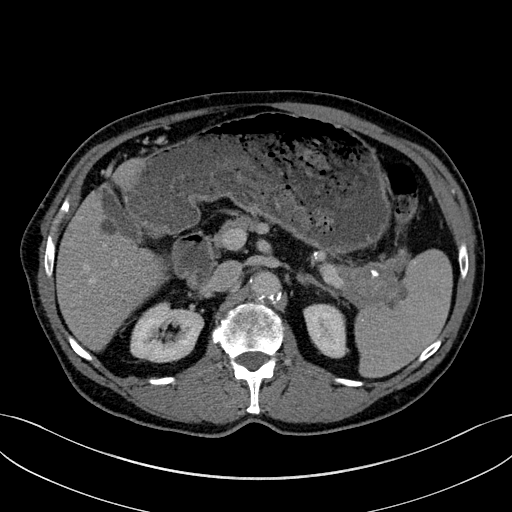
Picture 1: Venous-phase CT, axial slice, soft-tissue window (W 400, L 90).
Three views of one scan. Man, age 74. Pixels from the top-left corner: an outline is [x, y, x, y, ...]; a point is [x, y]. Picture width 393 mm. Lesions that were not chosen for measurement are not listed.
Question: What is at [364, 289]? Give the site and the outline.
Answer: Tumor in the tail of the pancreas, 6.2 cm in long axis, about 70 HU; outline [401, 246, 408, 249, 411, 256, 405, 268, 397, 274, 407, 294, 406, 298, 397, 301, 394, 308, 378, 303, 360, 309, 341, 293, 344, 283, 335, 267, 336, 264, 360, 268, 367, 263, 380, 263, 392, 257].
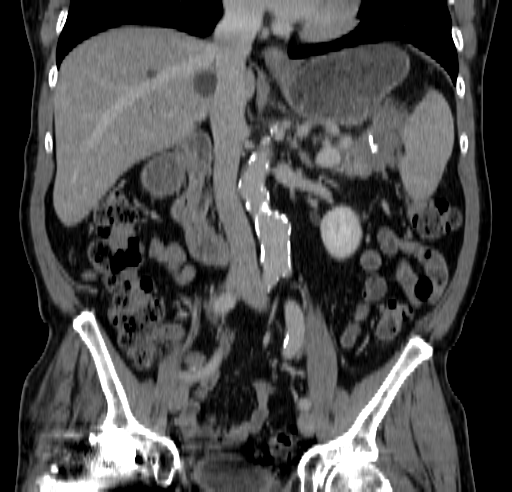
Picture 2: Coronal reformat of a venous-phase CT, soft-tissue window (W 400, L 90).
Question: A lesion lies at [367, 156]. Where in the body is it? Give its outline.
Answer: Tumor in the tail of the pancreas, 7.4 cm in long axis, averaging 70 HU; outline [387, 98, 397, 98, 406, 102, 407, 114, 400, 134, 399, 142, 402, 153, 398, 157, 400, 162, 391, 163, 381, 171, 373, 171, 366, 178, 338, 170, 341, 162, 338, 150, 349, 147, 371, 123, 377, 106, 384, 104].
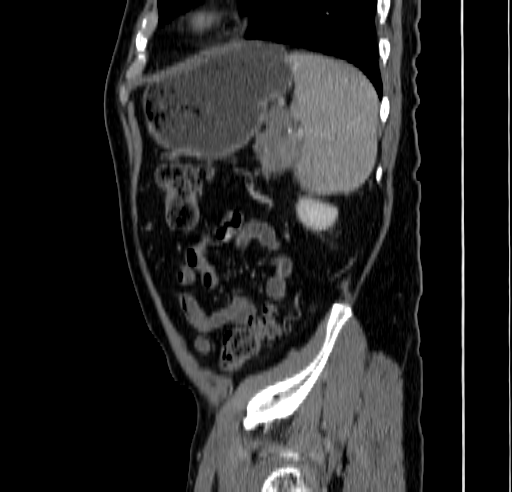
Picture 3: Sagittal reformat of a venous-phase CT, soft-tissue window (W 400, L 90).
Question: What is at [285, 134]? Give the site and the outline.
Answer: Tumor in the tail of the pancreas, 5.2 × 3.7 cm, averaging 60 HU; outline [275, 105, 283, 106, 301, 122, 298, 131, 303, 145, 303, 158, 285, 171, 266, 171, 261, 166, 259, 158, 263, 150, 257, 139, 267, 127, 265, 114].
In three dimensions the tumor in the tail of the pancreas is 6.2 × 4.1 × 6.3 cm (long axis, short axis, height), with a volume near 50 mL.
Pathology of the tumor in the tail of the pancreas: pancreatic ductal adenocarcinoma.